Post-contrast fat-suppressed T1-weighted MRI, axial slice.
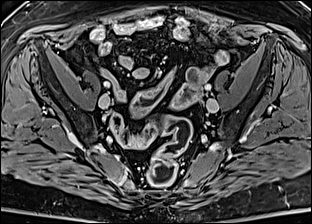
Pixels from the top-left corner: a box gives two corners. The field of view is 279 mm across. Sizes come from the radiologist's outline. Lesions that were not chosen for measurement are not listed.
- Edge of the uterus: 1.5 × 1.2 cm; box x1=128 y1=136 x2=143 y2=148